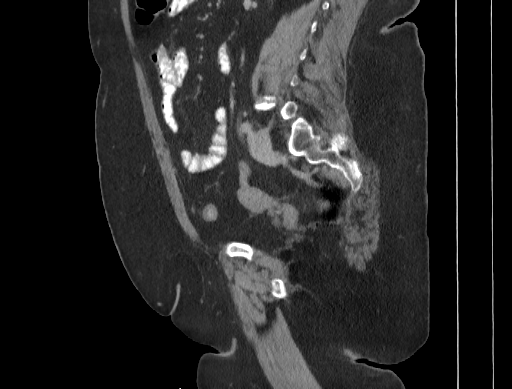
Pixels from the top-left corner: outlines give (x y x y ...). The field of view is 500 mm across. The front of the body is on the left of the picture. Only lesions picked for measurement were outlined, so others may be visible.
- Tumor-bearing uterus: 65 × 23 mm; outline (246 186 261 189 266 198 287 203 281 205 292 206 297 210 296 223 283 223 284 213 280 208 251 211 241 203 239 189)
Pathology of the tumor in the uterus: endometrial carcinoma, endometrioid type.
Venous-phase CT, sagittal reformat, soft-tissue window (W 400, L 40).